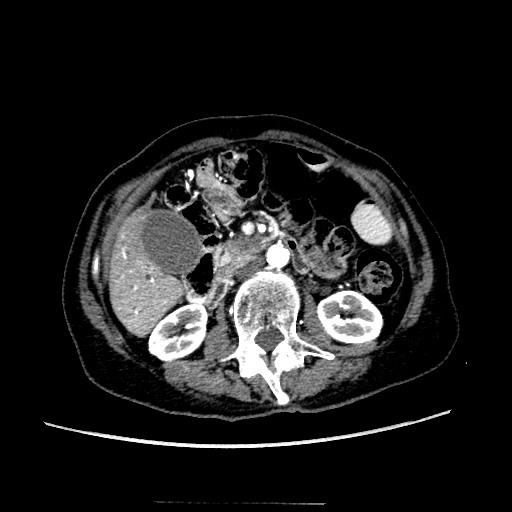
Picture 1: Contrast-enhanced CT, axial slice, soft-tissue window (W 300, L 70).
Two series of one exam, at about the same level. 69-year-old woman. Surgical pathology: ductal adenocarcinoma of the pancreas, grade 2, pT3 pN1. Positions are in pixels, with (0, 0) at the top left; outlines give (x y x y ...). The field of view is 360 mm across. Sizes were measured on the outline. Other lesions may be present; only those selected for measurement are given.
FINDINGS: The picture shows a tumor in the pancreas, 1.6 × 1.2 cm, about 65 HU; outline (244 237 251 238 254 241 255 248 253 252 249 253 236 253 233 250 234 240).
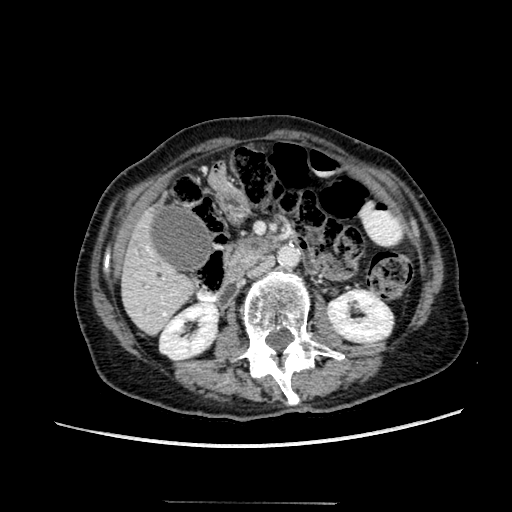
Picture 2: Contrast-enhanced CT (venous phase), axial slice, soft-tissue window (W 350, L 50).
FINDINGS: The picture shows a tumor in the pancreas, 1.7 cm in long axis, averaging 55 HU; outline (249 237 262 237 267 240 267 246 262 251 253 252 245 249 244 243 245 239).
The tumor in the pancreas measures 65 HU on picture 1 and 55 HU on picture 2 (venous phase).